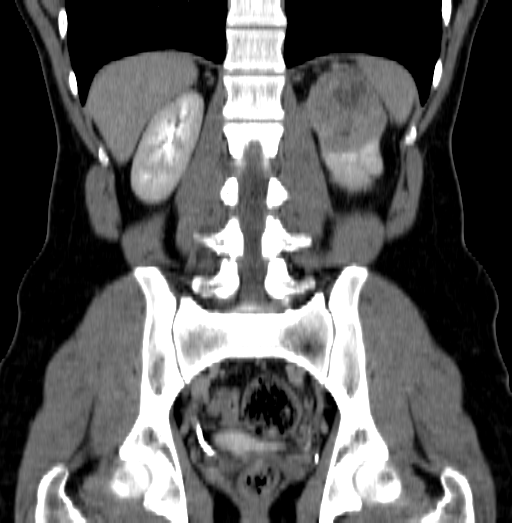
Delayed-phase CT, coronal reformat, soft-tissue window (W 400, L 90).
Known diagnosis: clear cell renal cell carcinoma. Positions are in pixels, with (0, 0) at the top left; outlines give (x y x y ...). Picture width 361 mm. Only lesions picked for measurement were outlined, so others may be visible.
[{"finding": "left renal mass", "details": "64 mm in long axis, mean 70 HU", "outline": "(330 68 347 68 364 77 384 111 385 126 380 139 367 145 361 152 324 151 302 113 302 103 307 100 310 86)"}]